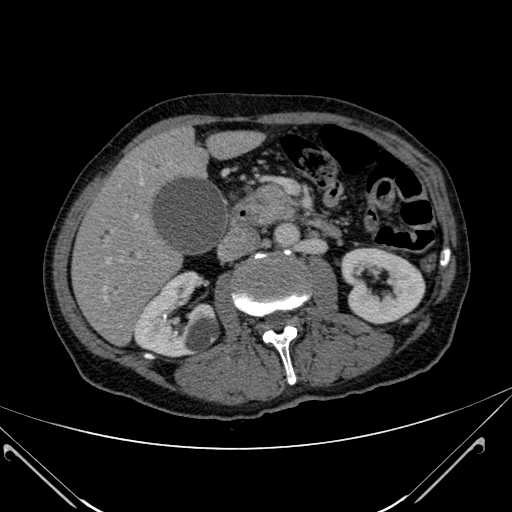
Picture 1: Axial slice of a contrast-enhanced CT, soft-tissue window (W 400, L 90).
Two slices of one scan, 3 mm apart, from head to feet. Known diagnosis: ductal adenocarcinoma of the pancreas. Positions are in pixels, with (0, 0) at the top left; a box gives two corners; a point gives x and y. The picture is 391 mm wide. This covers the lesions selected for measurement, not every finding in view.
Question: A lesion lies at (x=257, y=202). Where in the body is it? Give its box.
Answer: Tumor in the head of the pancreas, 12 mm in long axis, about 55 HU; box x1=254 y1=195 x2=268 y2=207.
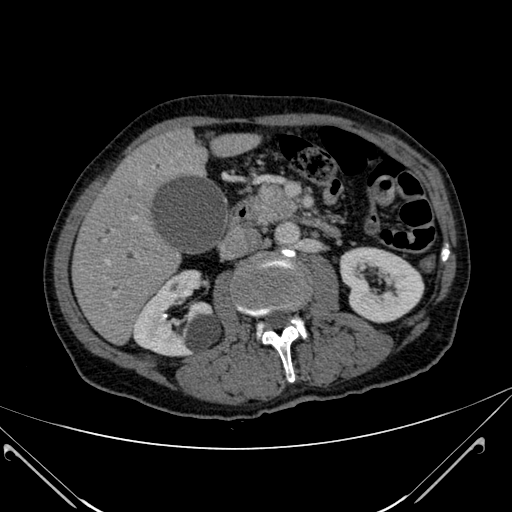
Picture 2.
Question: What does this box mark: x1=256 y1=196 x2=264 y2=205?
Answer: Edge of the tumor in the head of the pancreas, 9 mm in long axis.